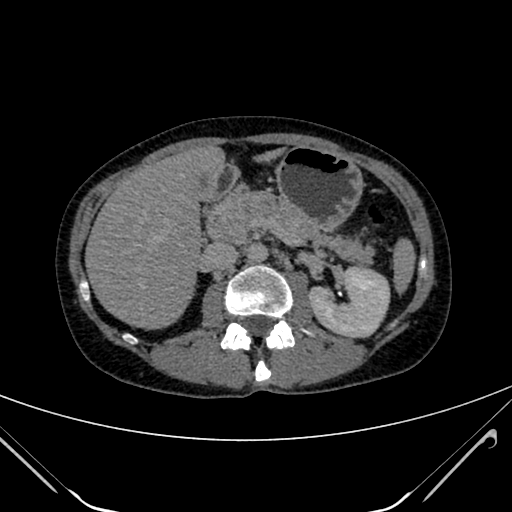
Picture 1: Axial slice of a contrast-enhanced CT, soft-tissue window.
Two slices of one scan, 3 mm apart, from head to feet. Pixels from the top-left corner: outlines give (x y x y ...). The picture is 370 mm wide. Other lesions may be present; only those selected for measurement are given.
FINDINGS: The picture shows the edge of the mass in the head of the pancreas, 16 mm in long axis; outline (247 196 253 198 257 207 255 215 246 216 240 213 238 206 238 202 240 198).
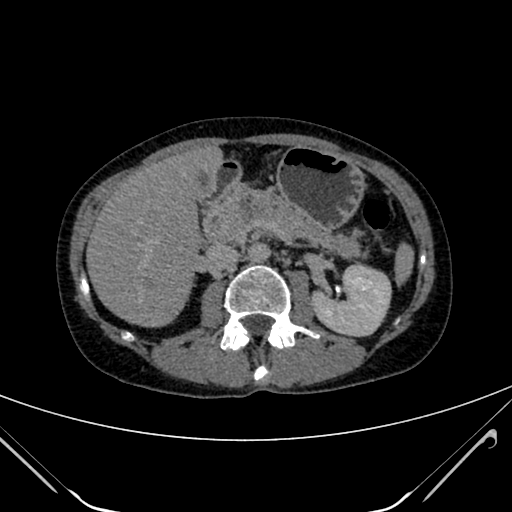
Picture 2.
FINDINGS: A mass in the head of the pancreas is seen (20 × 18 mm); outline (243 194 251 194 259 201 261 206 260 215 255 218 250 219 242 218 236 207 236 201 238 196).
IMPRESSION: Tissue diagnosis of the mass in the head of the pancreas: pancreatic ductal adenocarcinoma.